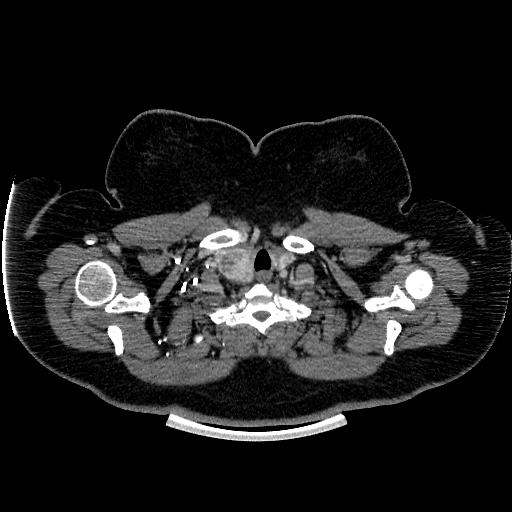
Picture 1: Venous-phase CT, axial slice, soft-tissue window.
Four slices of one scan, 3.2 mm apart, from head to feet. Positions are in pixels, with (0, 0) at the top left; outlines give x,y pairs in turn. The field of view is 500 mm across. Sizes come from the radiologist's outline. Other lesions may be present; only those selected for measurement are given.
The picture shows a thyroid lesion, 45 × 35 mm; outline (245,248,248,249,250,253,252,270,251,280,246,282,241,282,230,279,224,276,219,270,216,262,215,252,220,249).
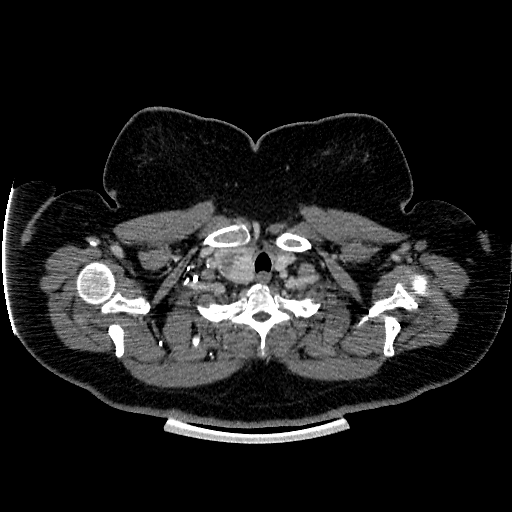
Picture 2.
A thyroid lesion is seen (46 mm in long axis); outline (238,247,252,248,253,274,251,282,239,283,225,277,215,261,214,256,217,249).
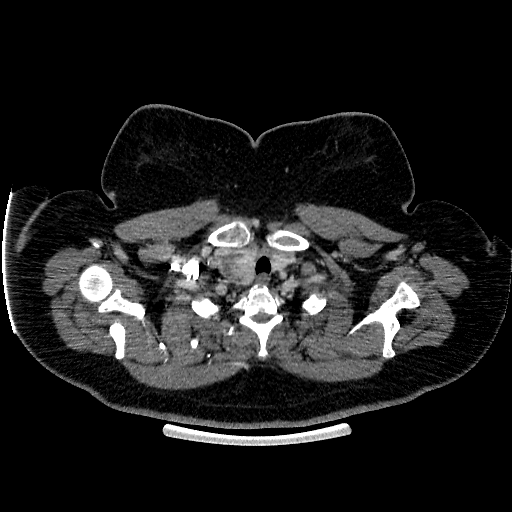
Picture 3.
A thyroid lesion is seen (48 mm in long axis); outline (232,248,255,250,254,273,251,282,248,284,240,284,222,275,215,261,214,253,215,249).
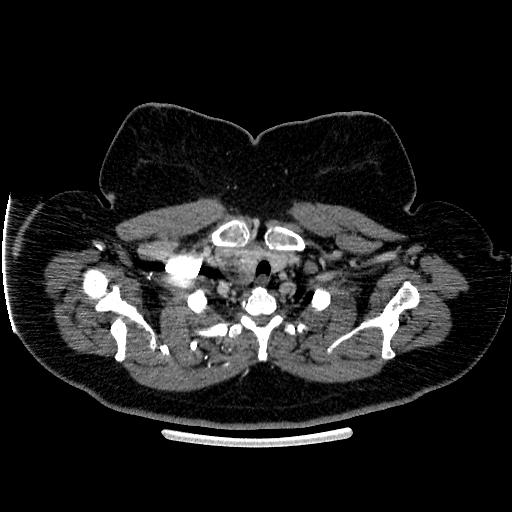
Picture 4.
Thyroid lesion: 48 × 43 mm; outline (258,247,261,248,261,255,250,282,246,284,238,284,227,279,221,272,214,253,215,249,219,248,244,249).